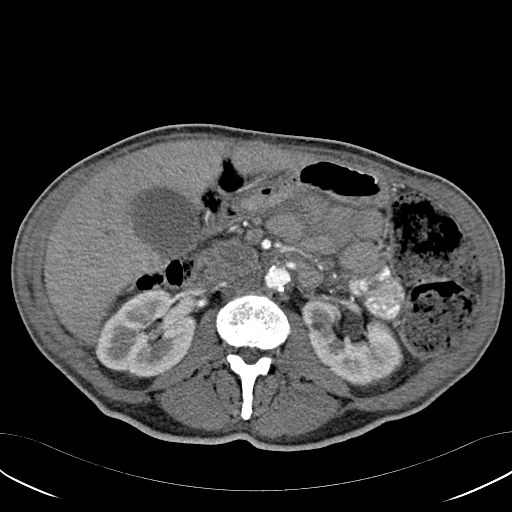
Picture 1: Contrast-enhanced CT (arterial phase), axial slice, soft-tissue window (W 300, L 70). 372 mm wide.
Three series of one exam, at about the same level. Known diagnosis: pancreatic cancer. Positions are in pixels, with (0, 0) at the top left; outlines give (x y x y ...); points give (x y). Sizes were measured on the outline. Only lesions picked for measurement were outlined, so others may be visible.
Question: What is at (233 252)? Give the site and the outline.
Answer: Pancreatic mass, 30 mm in long axis, mean 45 HU; outline (231 241 243 244 255 252 255 260 250 269 243 269 234 274 226 272 222 266 220 259 215 253 221 242).
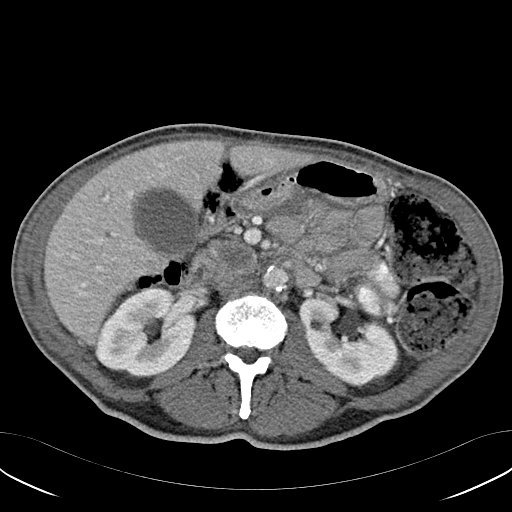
Picture 2: Axial slice of a venous-phase CT, soft-tissue window (W 300, L 70). 374 mm wide.
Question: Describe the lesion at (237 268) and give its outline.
Answer: Pancreatic mass, 32 mm in long axis, averaging 55 HU; outline (220 240 232 240 250 247 253 256 251 267 241 274 227 274 223 272 214 251 215 242).
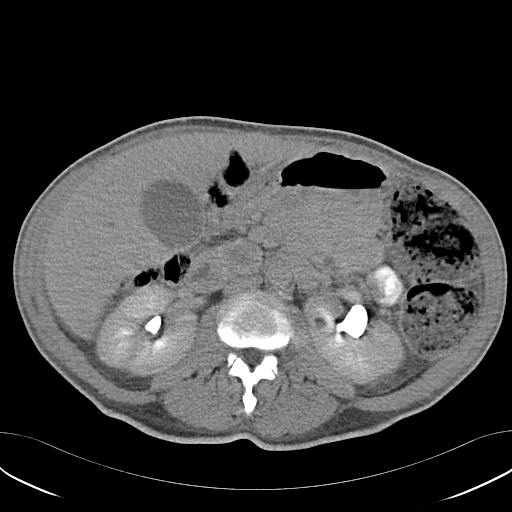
Picture 3: Delayed-phase CT, axial slice, soft-tissue window (W 350, L 50). 374 mm wide.
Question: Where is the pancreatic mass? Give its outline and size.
Answer: Outline (235 244 248 246 253 253 252 261 246 265 235 268 228 260 227 248), 21 × 19 mm, about 50 HU.
Mean attenuation of the pancreatic mass: 45 HU on picture 1 (arterial phase), 55 HU on picture 2 (venous phase) and 50 HU on picture 3 (delayed phase).